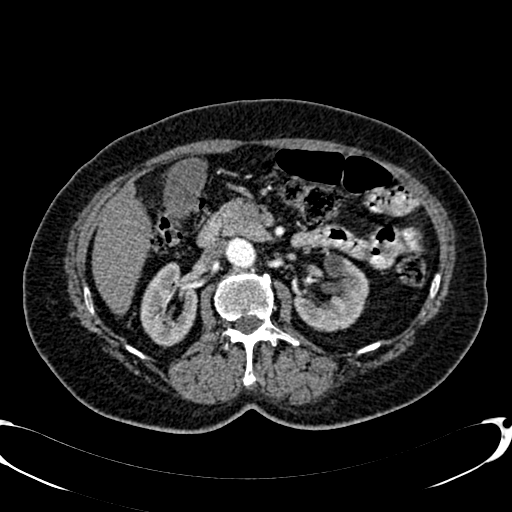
Contrast-enhanced CT, axial slice, soft-tissue window (W 350, L 50).
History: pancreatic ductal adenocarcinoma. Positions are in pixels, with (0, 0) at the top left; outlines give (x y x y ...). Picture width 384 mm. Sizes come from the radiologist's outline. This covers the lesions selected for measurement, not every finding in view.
[{"finding": "tumor in the head of the pancreas", "details": "2.8 cm in long axis, mean 55 HU", "outline": "(245 197 262 210 262 218 260 223 249 228 240 228 234 225 228 214 227 208 235 198)"}]